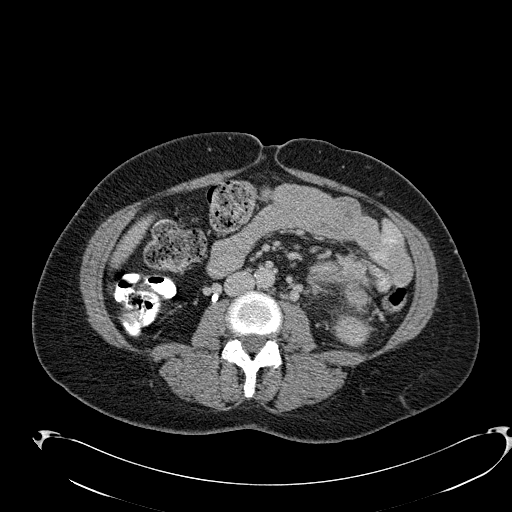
Picture 1: Axial slice of a CT, soft-tissue window (W 400, L 40).
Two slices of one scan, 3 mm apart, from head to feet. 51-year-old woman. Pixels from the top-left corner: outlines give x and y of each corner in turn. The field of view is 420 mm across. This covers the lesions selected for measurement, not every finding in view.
Selected for measurement:
- Outer part of the left renal mass: 54 mm in long axis; <outline>324 261 363 262 366 270 360 286 367 296 366 302 358 307 350 304 345 297 342 284 317 280 312 278 310 269</outline>
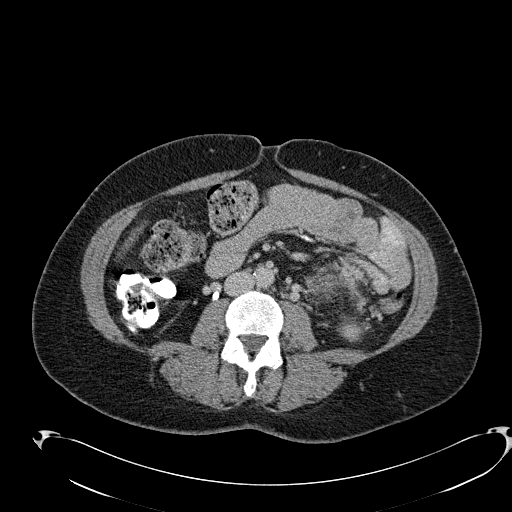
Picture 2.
- Outer part of the left renal mass: 27 × 19 mm; <outline>345 266 355 266 360 271 360 274 355 282 355 295 354 297 350 295 347 289 341 284 339 278 340 271</outline>